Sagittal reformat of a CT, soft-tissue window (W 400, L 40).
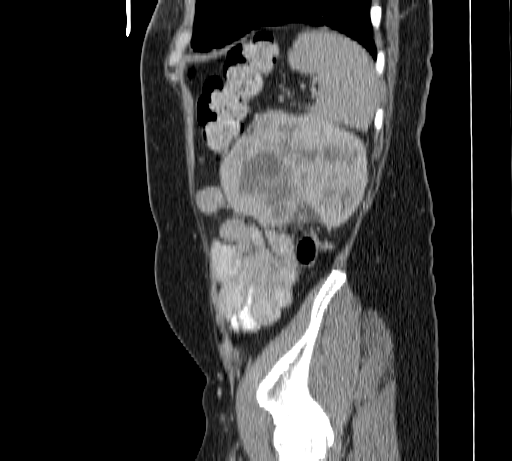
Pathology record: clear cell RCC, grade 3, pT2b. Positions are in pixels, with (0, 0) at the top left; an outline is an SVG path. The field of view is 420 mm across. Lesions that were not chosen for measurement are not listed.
Measured lesion:
- Mass in the left kidney: 124 × 95 mm, about 70 HU; outline M269 110L318 113L325 119L333 121L338 127L357 136L365 148L366 184L351 214L344 219H323L313 209L298 208L285 225L266 226L251 215L237 214L220 188L218 166L239 136L249 134L254 127L251 121L254 114Z